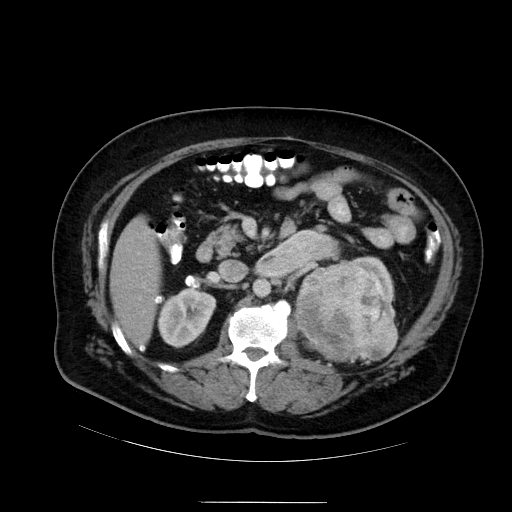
Picture 1: Axial slice of a contrast-enhanced CT, soft-tissue window (W 350, L 50).
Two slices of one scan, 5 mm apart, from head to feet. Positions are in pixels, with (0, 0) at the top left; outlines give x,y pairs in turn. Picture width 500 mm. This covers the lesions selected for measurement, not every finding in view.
FINDINGS:
1. Venous tumor thrombus: 84 × 33 mm, about 110 HU; outline (314,230,329,235,337,241,335,254,307,262,284,275,261,275,257,272,256,265,260,257,296,232).
2. A tumor in the left kidney is seen (111 × 94 mm, mean 90 HU); outline (341,261,351,261,376,274,394,312,393,321,397,333,395,346,378,359,334,360,314,349,299,327,295,312,300,286,309,272).
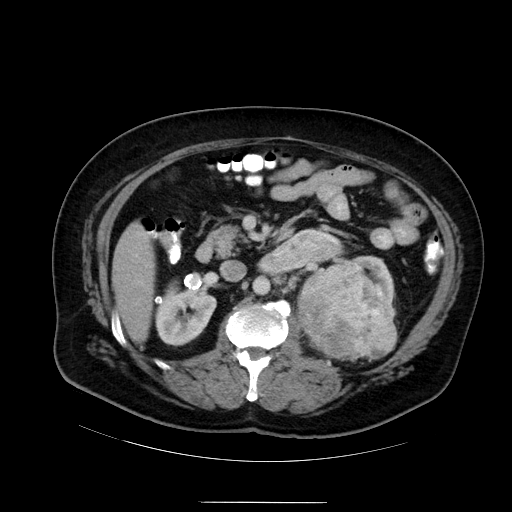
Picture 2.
FINDINGS:
1. The picture shows a venous tumor thrombus, 89 × 33 mm, averaging 110 HU; outline (308,228,316,228,334,236,345,246,343,253,328,260,311,260,292,270,276,274,263,273,257,267,258,260,266,252).
2. Tumor in the left kidney: 108 × 87 mm, mean 95 HU; outline (345,258,359,264,365,277,383,286,394,311,396,336,392,349,376,358,362,356,344,360,317,350,297,315,297,300,309,276,336,259).
IMPRESSION: Tissue diagnosis of the tumor in the left kidney: clear cell RCC.